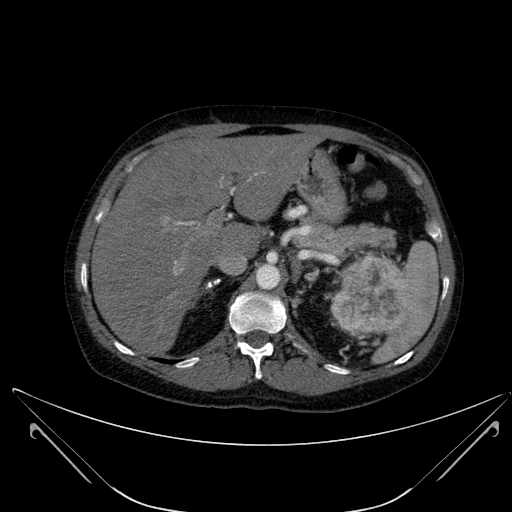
Picture 1: Contrast-enhanced CT, axial slice, soft-tissue window (W 450, L 110), mean of 3 thin slices. 426 mm wide.
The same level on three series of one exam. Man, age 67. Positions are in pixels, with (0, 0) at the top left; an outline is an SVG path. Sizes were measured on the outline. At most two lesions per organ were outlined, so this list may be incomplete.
Selected for measurement:
- Mass in the left kidney: 7.1 × 6.2 cm, about 110 HU; outline M373 255L385 258L396 265L408 294L406 312L400 323L387 332L350 335L338 325L331 308L332 300L340 287L341 274L363 256Z
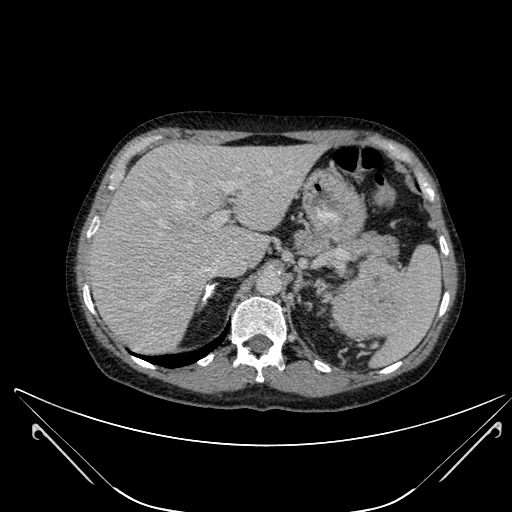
Picture 2: Axial slice of a venous-phase CT, soft-tissue window (W 350, L 50). 425 mm wide.
- Mass in the left kidney: 7.2 cm in long axis, averaging 85 HU; outline M370 257H383L398 272L403 284L399 317L395 326L387 333L351 337L338 328L334 320V295L355 276L362 261Z
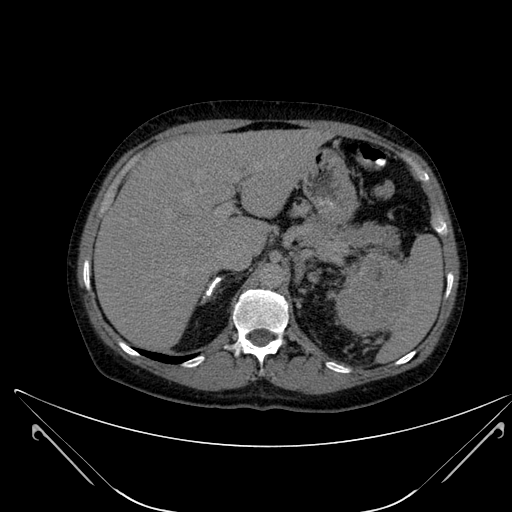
Picture 3: Axial slice of a contrast-enhanced CT (delayed phase), soft-tissue window (W 400, L 90), mean of 3 thin slices. 423 mm wide.
- Mass in the left kidney: 7.2 × 5.9 cm, about 70 HU; outline M370 250H381L395 258L405 270L410 285V302L405 318L397 325L361 334L343 324L337 315L336 303L350 265Z
The mass in the left kidney measures 110 HU on picture 1, 85 HU on picture 2 (venous phase) and 70 HU on picture 3 (delayed phase).
Tissue diagnosis of the mass in the left kidney: clear cell RCC.